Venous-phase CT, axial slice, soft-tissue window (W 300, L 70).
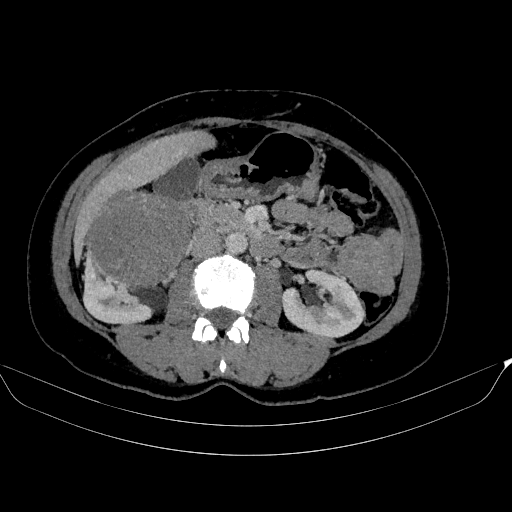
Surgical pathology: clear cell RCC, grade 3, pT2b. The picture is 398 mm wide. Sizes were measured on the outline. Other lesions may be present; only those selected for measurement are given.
Selected for measurement:
- Tumor in the right kidney: 82 × 78 mm, mean 55 HU